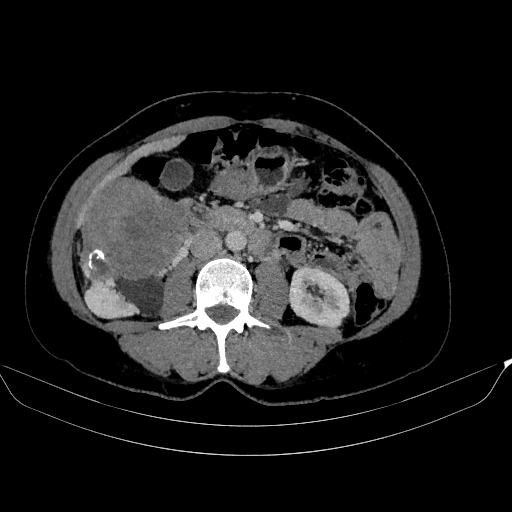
TECHNIQUE: Axial slice of a contrast-enhanced CT (venous phase), soft-tissue window.
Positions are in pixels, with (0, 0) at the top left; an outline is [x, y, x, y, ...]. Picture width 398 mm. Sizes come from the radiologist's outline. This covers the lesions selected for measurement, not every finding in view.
FINDINGS:
1. The picture shows a right renal lesion, 32 mm in long axis; outline [93, 249, 101, 251, 115, 272, 114, 279, 103, 280, 90, 275, 82, 264, 82, 253].
2. The picture shows a tumor in the right kidney, 83 × 80 mm; outline [120, 177, 134, 178, 180, 205, 187, 217, 187, 230, 175, 255, 160, 270, 146, 277, 131, 278, 123, 275, 99, 248, 87, 244, 82, 236, 84, 214, 92, 197, 100, 186].
IMPRESSION: Pathology of the tumor in the right kidney: renal cell carcinoma of the clear cell type.